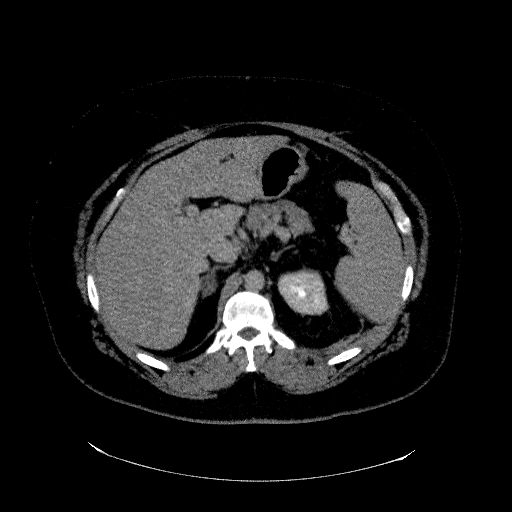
Picture 1: Axial slice of a contrast-enhanced CT, soft-tissue window (W 300, L 70).
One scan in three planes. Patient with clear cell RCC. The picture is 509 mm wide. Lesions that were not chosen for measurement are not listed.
The picture shows a lesion in the right adrenal gland, 2.3 × 1.9 cm, averaging 15 HU.
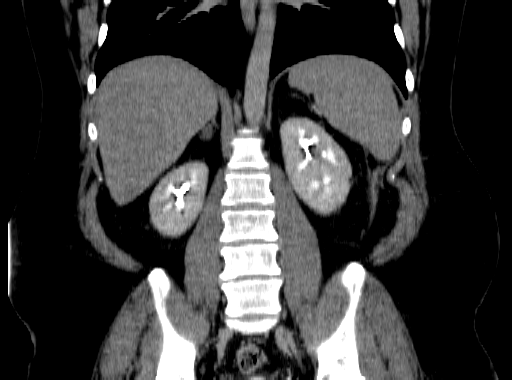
Picture 2: Contrast-enhanced CT, coronal reformat, soft-tissue window (W 300, L 70).
Lesion in the right adrenal gland: 1.5 cm in long axis, about 10 HU.
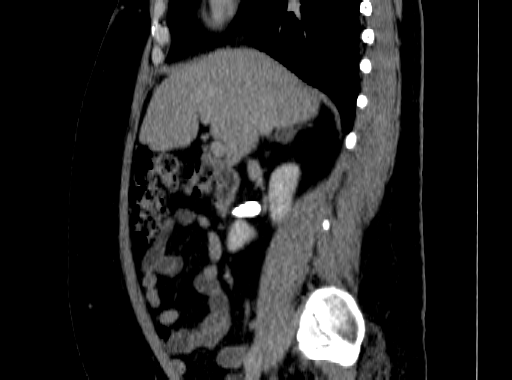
Picture 3: Contrast-enhanced CT, sagittal reformat, soft-tissue window (W 300, L 70).
Lesion in the right adrenal gland: 2.3 × 1.8 cm, about 10 HU.
Over the whole scan the lesion in the right adrenal gland measures 2.3 × 1.9 × 1.8 cm (long axis, short axis, height), about 4.1 mL.